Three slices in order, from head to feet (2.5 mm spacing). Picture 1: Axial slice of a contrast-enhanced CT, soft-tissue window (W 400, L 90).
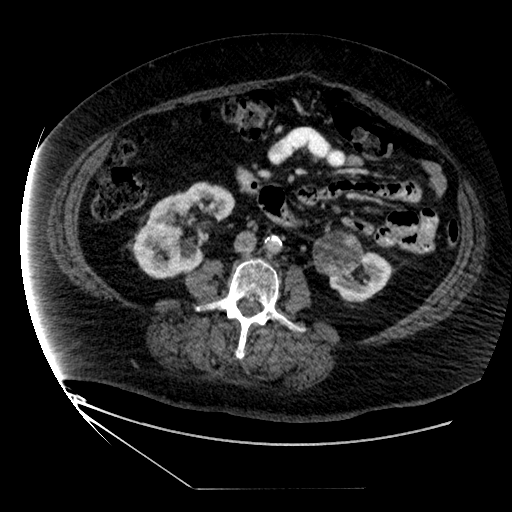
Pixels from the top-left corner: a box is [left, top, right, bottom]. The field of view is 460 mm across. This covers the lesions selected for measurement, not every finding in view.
[{"finding": "left renal mass", "details": "4.7 cm in long axis", "box": "[313, 232, 362, 275]"}]
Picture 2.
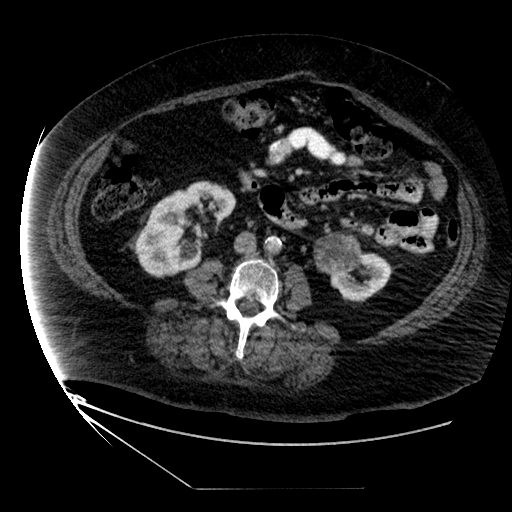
[{"finding": "left renal mass", "details": "4.6 cm in long axis", "box": "[313, 233, 361, 273]"}]
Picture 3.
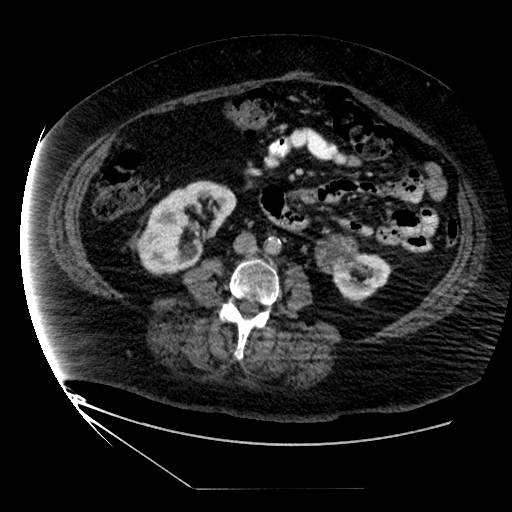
[{"finding": "outer part of the mass in the right kidney", "details": "1.3 cm in long axis", "box": "[129, 235, 138, 249]"}, {"finding": "left renal mass", "details": "4.1 × 3.6 cm", "box": "[315, 234, 358, 273]"}]
Tissue diagnosis of the left renal mass: clear cell renal cell carcinoma.